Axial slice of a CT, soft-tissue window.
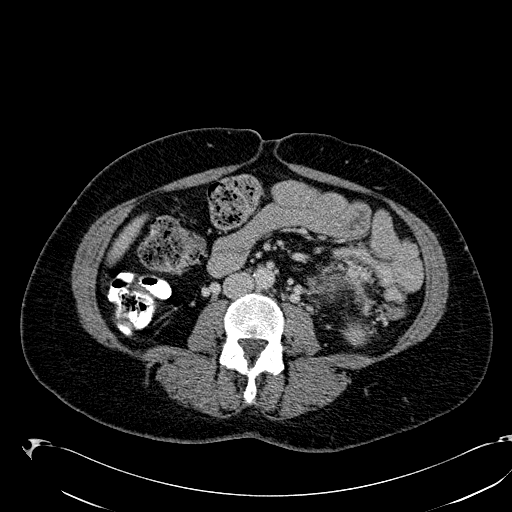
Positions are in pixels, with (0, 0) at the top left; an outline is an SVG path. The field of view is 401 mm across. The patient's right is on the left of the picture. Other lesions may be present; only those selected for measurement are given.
Outer part of the tumor in the left kidney: 2.9 cm in long axis; outline M354 266L361 267L367 272V280L363 286L365 296L364 299L361 301H358L356 299L355 293L346 279L345 276L349 267Z.